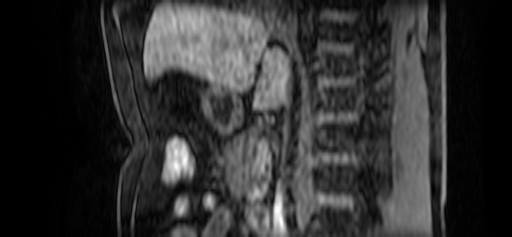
Fat-suppressed T1-weighted MRI, sagittal reformat.
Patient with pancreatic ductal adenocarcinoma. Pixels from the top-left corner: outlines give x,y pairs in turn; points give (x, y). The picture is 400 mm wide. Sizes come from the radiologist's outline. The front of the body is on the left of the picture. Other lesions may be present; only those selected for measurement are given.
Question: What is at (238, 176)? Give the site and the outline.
Answer: Mass in the head of the pancreas, 4.0 × 2.9 cm; outline (228,144,242,144,245,151,254,157,254,163,247,170,242,191,238,194,230,191,224,167,217,162,223,154,223,147).